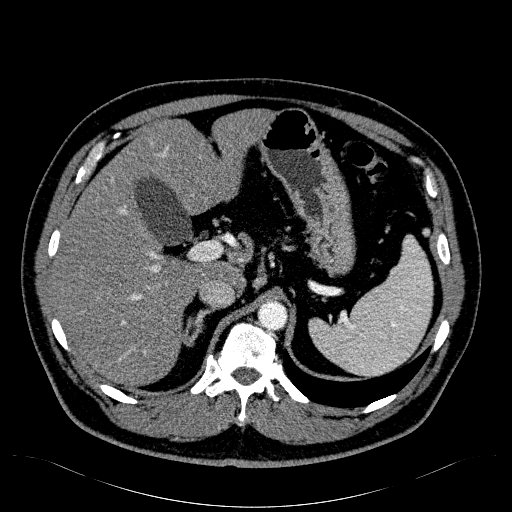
Picture 1: Contrast-enhanced CT, axial slice, soft-tissue window.
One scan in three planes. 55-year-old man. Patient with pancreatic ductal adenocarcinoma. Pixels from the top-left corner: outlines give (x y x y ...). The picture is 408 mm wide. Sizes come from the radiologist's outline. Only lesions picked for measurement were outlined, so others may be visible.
- Lymph node: 28 × 22 mm; outline (241 232 246 232 253 241 254 252 251 261 246 264 239 266 228 260 226 256 226 250 228 248 233 248 237 251 243 250 245 248 245 243 239 240 239 235)
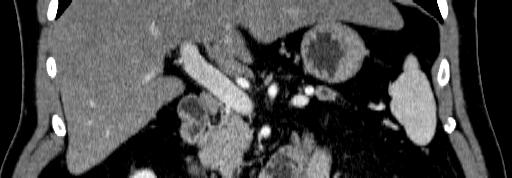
Picture 2: Coronal reformat of a contrast-enhanced CT, soft-tissue window (W 300, L 70).
- Lymph node: 33 × 14 mm; outline (217 58 233 58 254 72 254 76 249 77 245 74 240 74 236 77 231 77 222 70 217 69)
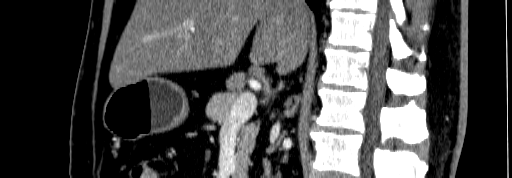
Picture 3: Contrast-enhanced CT, sagittal reformat, soft-tissue window.
- Lymph node: 13 mm in short axis; outline (252 65 265 68 265 77 245 75 245 84 243 87 226 86 229 76 232 73 247 69)
Whole lymph node: 30 × 22 × 24 mm (long axis, short axis, height); volume about 6.4 mL.